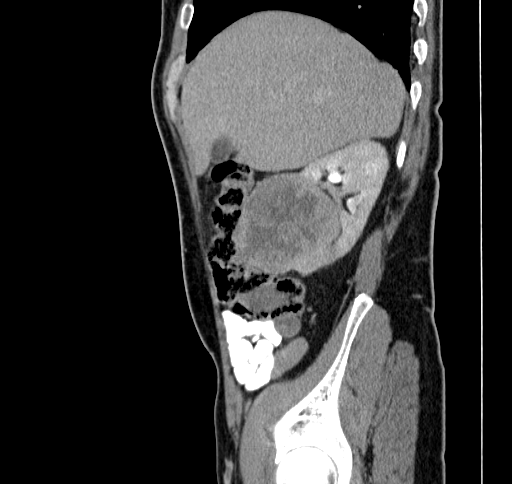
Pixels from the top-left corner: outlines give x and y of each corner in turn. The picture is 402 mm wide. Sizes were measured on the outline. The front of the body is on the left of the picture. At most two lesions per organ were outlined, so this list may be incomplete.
FINDINGS: A tumor in the right kidney is seen (8.5 cm in long axis, mean 50 HU); <outline>278 173 297 173 316 183 332 201 339 218 338 228 324 254 284 273 264 272 243 260 238 246 237 234 243 206 264 178</outline>.
IMPRESSION: Tissue diagnosis of the tumor in the right kidney: clear cell renal cell carcinoma.
Sagittal reformat of a delayed-phase CT, soft-tissue window (W 350, L 50).